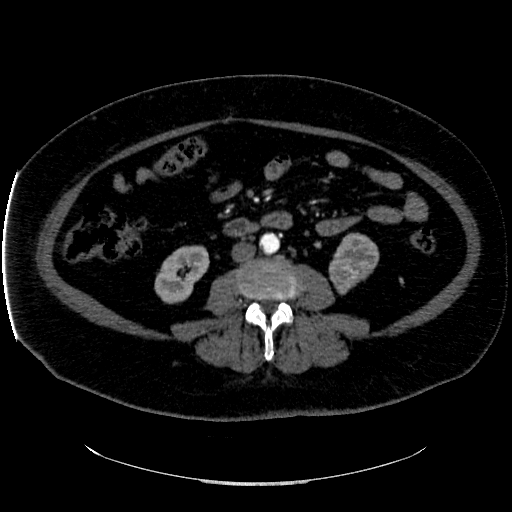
Axial slice of an arterial-phase CT, soft-tissue window, mean of 3 thin slices.
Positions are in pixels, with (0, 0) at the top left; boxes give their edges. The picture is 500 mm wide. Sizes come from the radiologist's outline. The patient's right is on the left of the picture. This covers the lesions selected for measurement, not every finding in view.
Measured lesion:
- Mass in the left kidney: 36 × 28 mm; box (left=329, top=258, right=358, bottom=294)
The mass in the left kidney proved to be clear cell RCC.